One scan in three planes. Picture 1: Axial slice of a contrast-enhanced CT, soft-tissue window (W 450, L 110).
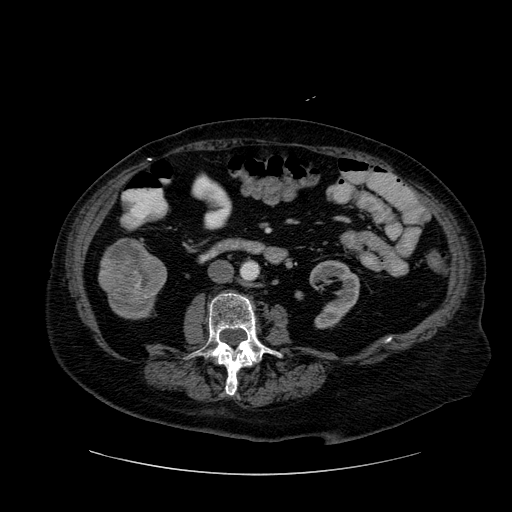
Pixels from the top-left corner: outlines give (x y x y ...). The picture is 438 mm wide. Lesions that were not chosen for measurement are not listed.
Mass in the right kidney: 5.9 cm in long axis, mean 80 HU; outline (125 238 141 243 162 262 166 272 162 287 137 305 115 299 102 289 98 280 100 261 105 250).
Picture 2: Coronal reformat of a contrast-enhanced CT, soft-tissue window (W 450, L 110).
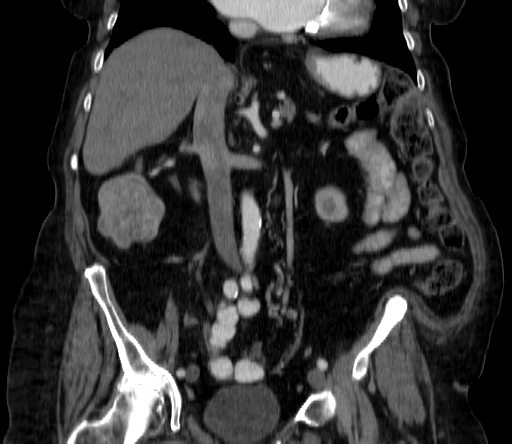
The picture shows a mass in the right kidney, 6.5 cm in long axis, mean 80 HU; outline (119 175 134 175 141 183 151 187 161 199 164 212 153 239 150 241 133 241 124 250 102 235 97 226 101 211 98 196 105 181).
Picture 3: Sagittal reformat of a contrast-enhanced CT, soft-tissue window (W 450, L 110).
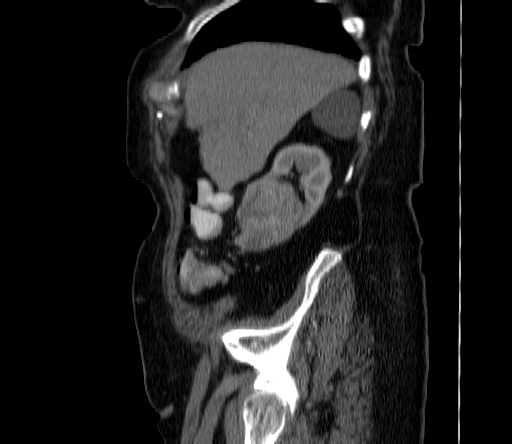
Mass in the right kidney: 7.1 × 5.4 cm, about 75 HU; outline (265 175 276 175 283 183 293 186 300 199 302 209 291 235 279 244 271 245 265 250 243 250 234 243 241 229 237 211 245 190 251 181).
Whole mass in the right kidney: 6.2 × 5.8 cm across and 6.5 cm from top to bottom; volume about 100 mL. Its size fits the recorded stage, pT2a.
Pathology of the mass in the right kidney: clear cell RCC.